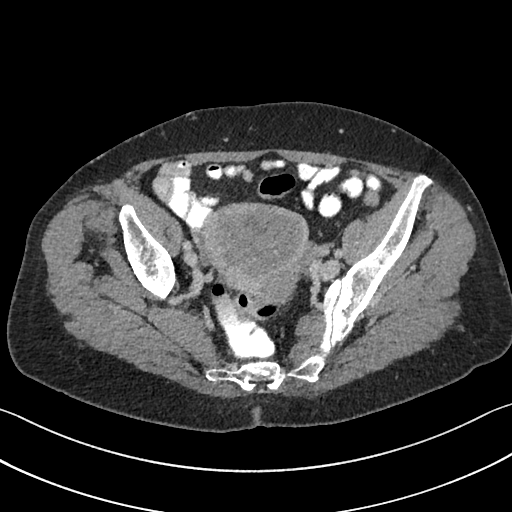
TECHNIQUE: Axial slice of a venous-phase CT, soft-tissue window (W 400, L 40).
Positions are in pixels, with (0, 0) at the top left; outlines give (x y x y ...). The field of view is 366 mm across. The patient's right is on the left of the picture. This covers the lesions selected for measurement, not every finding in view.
FINDINGS: The picture shows the uterus with the tumor inside it, 8.1 × 7.0 cm; outline (237 203 260 203 291 211 305 219 307 236 297 282 289 297 281 301 269 301 230 282 214 268 207 254 205 229 215 210).
IMPRESSION: Tissue diagnosis of the tumor in the uterus: endometrial carcinoma, endometrioid type.